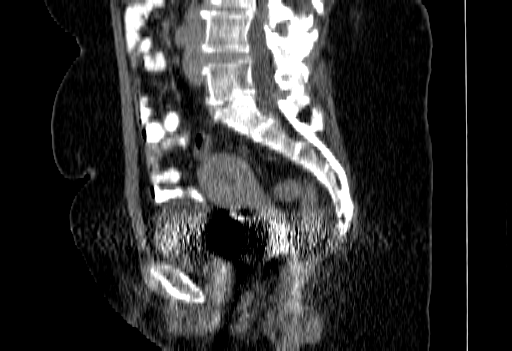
CT, sagittal reformat, soft-tissue window (W 400, L 90).
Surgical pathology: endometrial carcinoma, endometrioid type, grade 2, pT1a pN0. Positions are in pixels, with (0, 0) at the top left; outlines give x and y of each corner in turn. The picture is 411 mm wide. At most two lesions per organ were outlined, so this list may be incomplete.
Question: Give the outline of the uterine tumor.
Answer: <outline>224 172 229 178 237 180 236 185 222 185 220 180 215 178 213 173</outline>, 21 mm in long axis, about 45 HU.